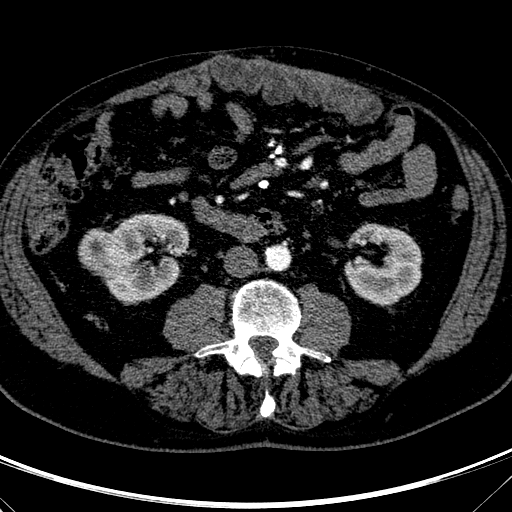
Picture 1: Arterial-phase CT, axial slice, soft-tissue window (W 300, L 70).
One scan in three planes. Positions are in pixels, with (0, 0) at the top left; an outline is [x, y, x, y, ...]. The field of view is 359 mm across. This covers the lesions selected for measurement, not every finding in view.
Selected for measurement: A tumor in the right kidney is seen (38 mm in long axis); outline [90, 229, 100, 229, 114, 235, 126, 248, 127, 260, 120, 272, 116, 275, 107, 277, 94, 274, 86, 269, 81, 263, 79, 258, 79, 244, 84, 233].
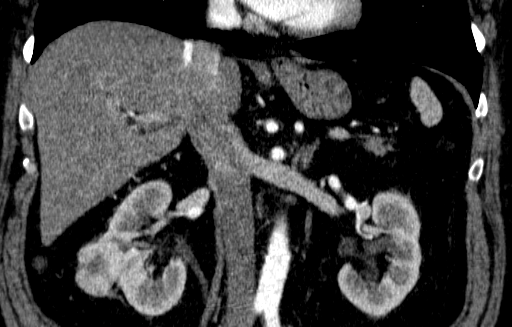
Picture 2: Coronal reformat of an arterial-phase CT, soft-tissue window (W 300, L 70).
The picture shows a tumor in the right kidney, 41 × 35 mm; outline [92, 240, 110, 241, 119, 247, 127, 260, 124, 270, 106, 296, 93, 296, 84, 292, 75, 277, 79, 262, 78, 251]. Left adrenal lesion: 11 × 9 mm; outline [297, 149, 307, 149, 309, 153, 305, 162, 302, 162, 296, 155].
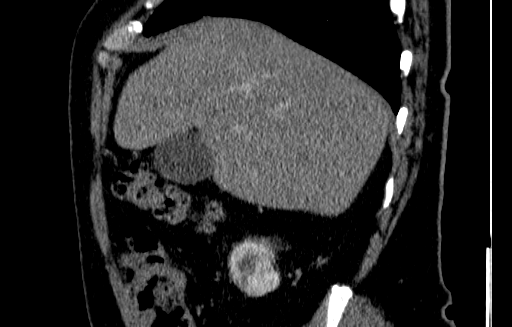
Picture 3: Arterial-phase CT, sagittal reformat, soft-tissue window.
A tumor in the right kidney is seen (41 mm in long axis); outline [245, 240, 259, 241, 275, 260, 274, 266, 280, 282, 274, 290, 261, 296, 248, 296, 242, 292, 232, 280, 229, 270, 231, 251].
Whole tumor in the right kidney: 38 × 32 × 40 mm (long axis, short axis, height); volume about 24 mL.
Tissue diagnosis of the tumor in the right kidney: clear cell RCC.